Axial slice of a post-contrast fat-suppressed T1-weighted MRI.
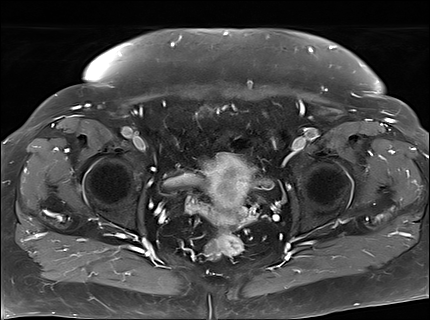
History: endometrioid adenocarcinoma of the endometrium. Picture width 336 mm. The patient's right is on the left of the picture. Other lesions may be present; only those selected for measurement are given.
- Endometrial mass: 3.0 × 1.8 cm